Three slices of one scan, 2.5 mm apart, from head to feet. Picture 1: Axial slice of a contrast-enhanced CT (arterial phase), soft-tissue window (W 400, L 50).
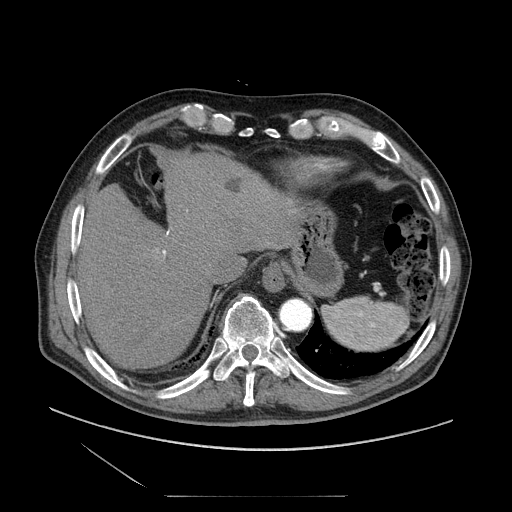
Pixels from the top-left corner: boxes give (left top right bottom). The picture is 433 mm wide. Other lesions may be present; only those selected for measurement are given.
Measured lesion: A hepatic lesion is seen (17 × 16 mm, about 25 HU); box (224 174 242 192).
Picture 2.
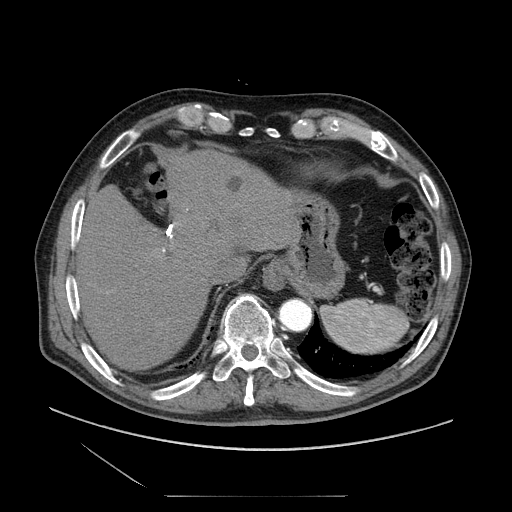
The picture shows a hepatic lesion, 17 mm in long axis, about 15 HU; box (225 174 243 191).
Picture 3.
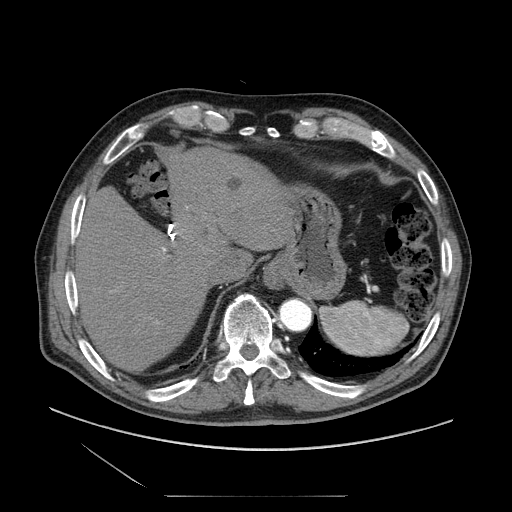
A hepatic lesion is seen (14 mm in long axis, mean 15 HU); box (226 176 241 190).